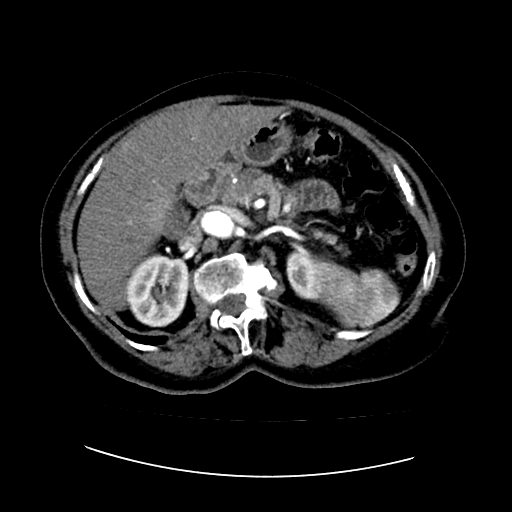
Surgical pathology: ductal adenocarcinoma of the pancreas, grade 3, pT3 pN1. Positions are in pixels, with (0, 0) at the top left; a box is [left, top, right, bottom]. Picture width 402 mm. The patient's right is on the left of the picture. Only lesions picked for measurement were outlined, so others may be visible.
Mass in the head of the pancreas: 3.7 × 2.6 cm; box [216, 163, 262, 195].
Axial slice of a contrast-enhanced CT, soft-tissue window.